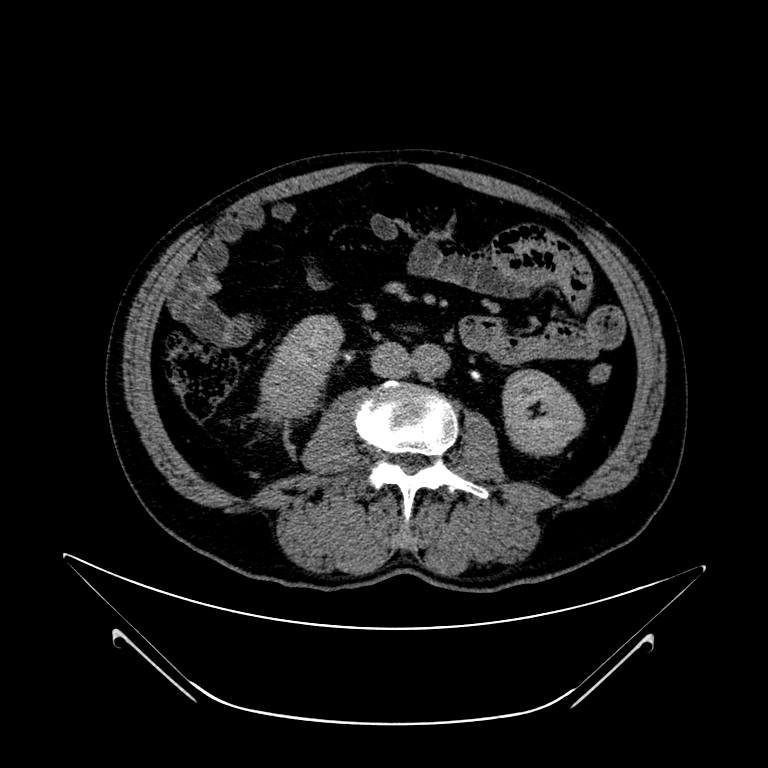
Picture 1: Axial slice of a delayed-phase CT, soft-tissue window (W 300, L 70), mean of 3 thin slices.
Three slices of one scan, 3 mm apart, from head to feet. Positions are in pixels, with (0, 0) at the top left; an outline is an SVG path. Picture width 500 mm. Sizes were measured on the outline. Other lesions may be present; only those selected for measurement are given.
The outer part of the outlined region in the right kidney is seen (4.2 × 3.9 cm); outline M273 368L296 370L314 384L315 408L311 414L287 425L267 427L259 411L258 393L267 372Z.
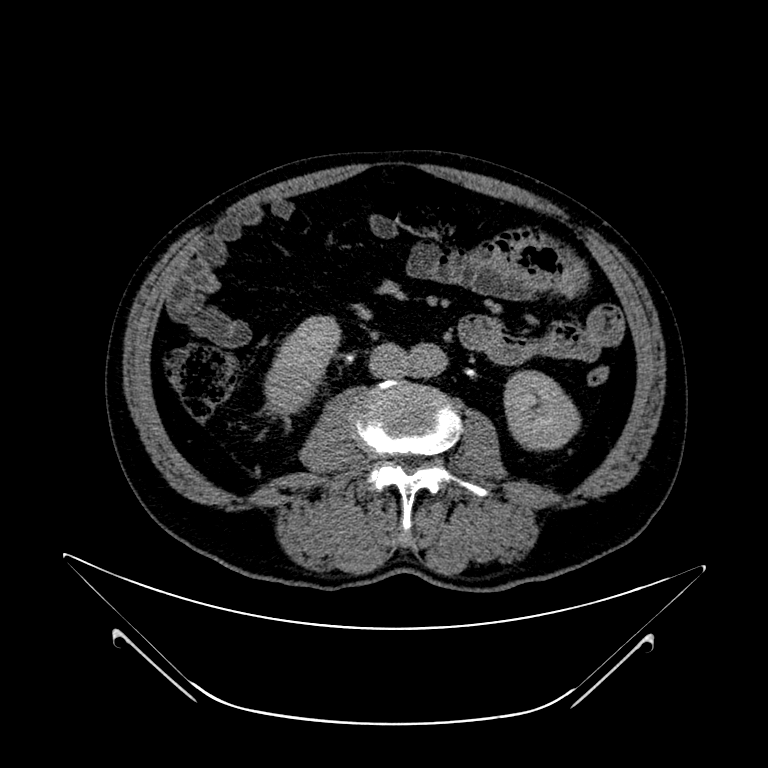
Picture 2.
The edge of the outlined region in the right kidney is seen (3.7 cm in long axis); outline M273 370L293 372L315 386V398L310 405L295 414L275 417L264 409L266 402L264 378Z.
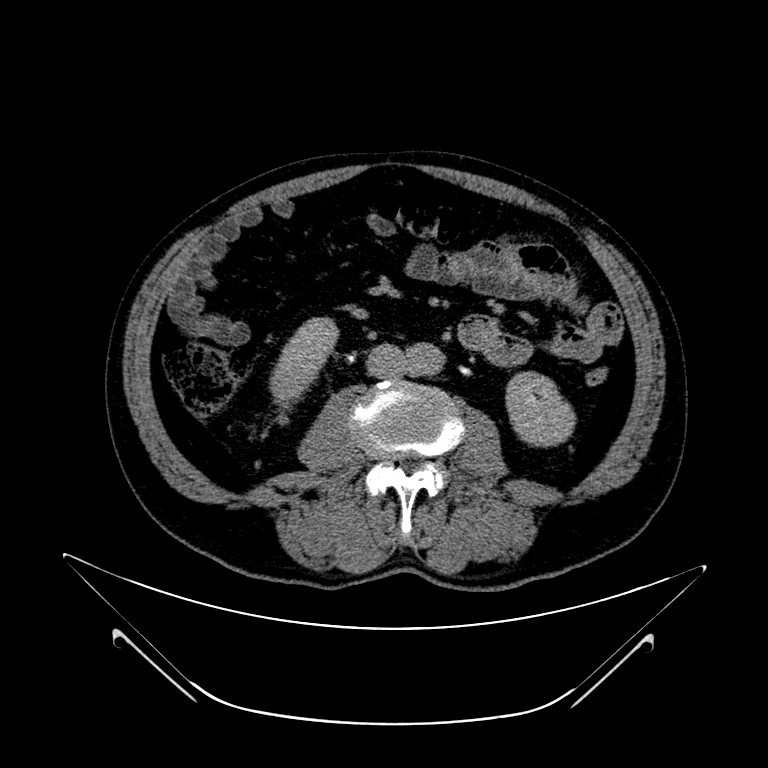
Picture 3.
The outer part of the outlined region in the right kidney is seen (1.8 × 1.6 cm); outline M279 383L293 386L297 391L298 395L294 404L287 407L276 406L272 399V390L274 385Z.